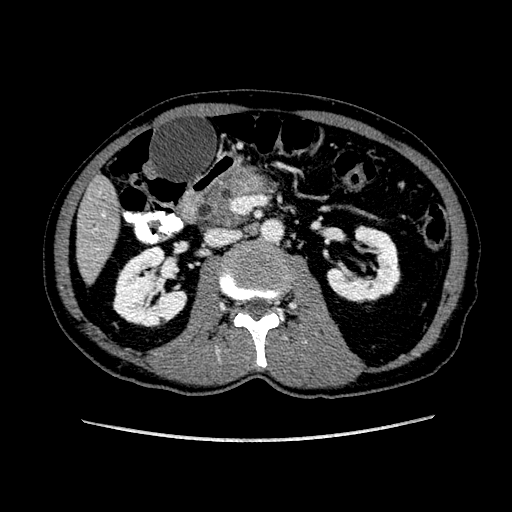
Picture 1: Venous-phase CT, axial slice, soft-tissue window (W 300, L 70).
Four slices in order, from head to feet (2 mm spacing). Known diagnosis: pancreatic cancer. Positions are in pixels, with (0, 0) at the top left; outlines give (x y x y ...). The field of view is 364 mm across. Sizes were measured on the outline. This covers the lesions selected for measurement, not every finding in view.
The edge of the pancreatic mass (no. 1) is seen (2.9 × 1.1 cm); outline (218 210 227 211 247 220 244 223 234 226 214 225 207 222 207 217). A pancreatic mass (no. 2) is seen (2.2 × 1.6 cm); outline (243 158 252 161 256 163 256 168 255 175 253 177 249 178 231 179 228 177 230 169 235 165 238 159).
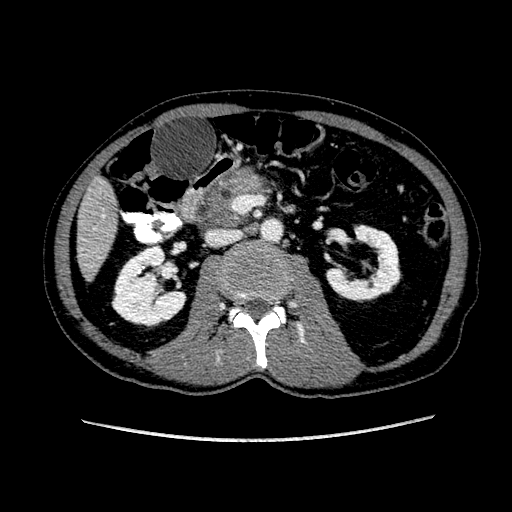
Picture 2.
Pancreatic mass (no. 1): 2.8 cm in long axis; outline (214 208 224 208 235 214 246 217 248 219 243 224 225 225 210 222 209 219 210 213).
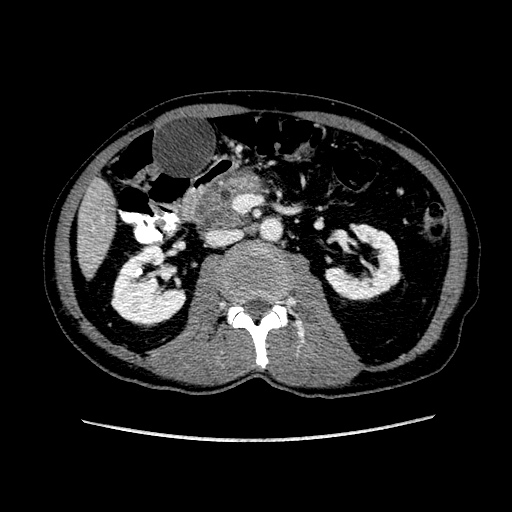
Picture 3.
A pancreatic mass (no. 1) is seen (3.1 cm in long axis); outline (218 208 225 208 249 218 247 222 233 227 211 227 206 222 207 214).
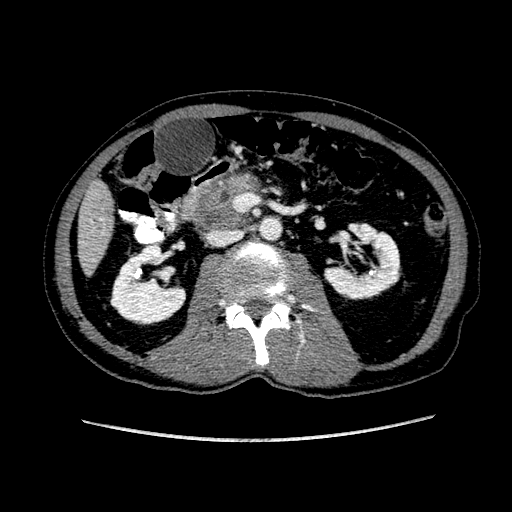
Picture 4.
A pancreatic mass (no. 1) is seen (3.2 cm in long axis); outline (220 205 229 207 238 214 243 216 248 220 248 224 240 230 223 230 206 227 204 218 211 208).